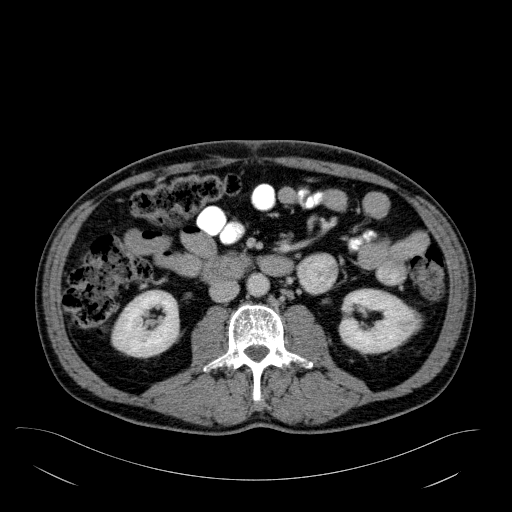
Picture 1: Axial slice of a CT, soft-tissue window (W 360, L 60).
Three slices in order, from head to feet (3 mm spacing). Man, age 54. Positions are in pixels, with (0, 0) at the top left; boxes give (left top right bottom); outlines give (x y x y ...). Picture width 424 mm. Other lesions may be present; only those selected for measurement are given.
- Mass in the left kidney: 23 mm in long axis, mean 100 HU; outline (410 312 415 312 420 314 422 318 422 324 417 330 411 332 404 332 397 327 397 320 404 315)
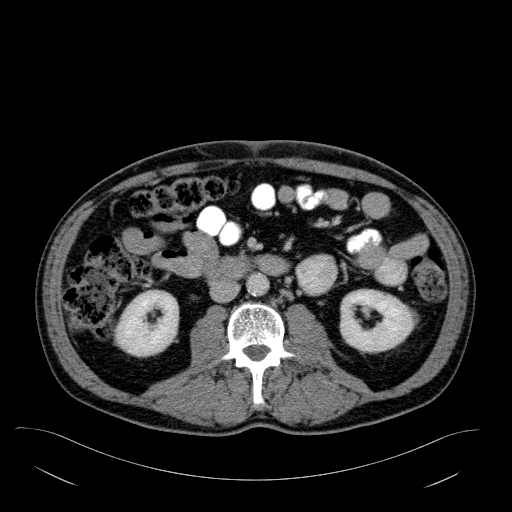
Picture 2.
- Outer part of the mass in the left kidney: 11 × 6 mm; box (411 311 418 323)
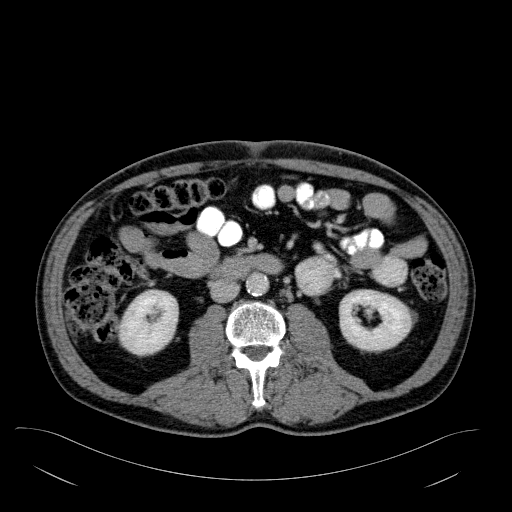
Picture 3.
- Edge of the mass in the left kidney: 11 × 6 mm; box (411 310 417 322)
The mass in the left kidney proved to be clear cell RCC.